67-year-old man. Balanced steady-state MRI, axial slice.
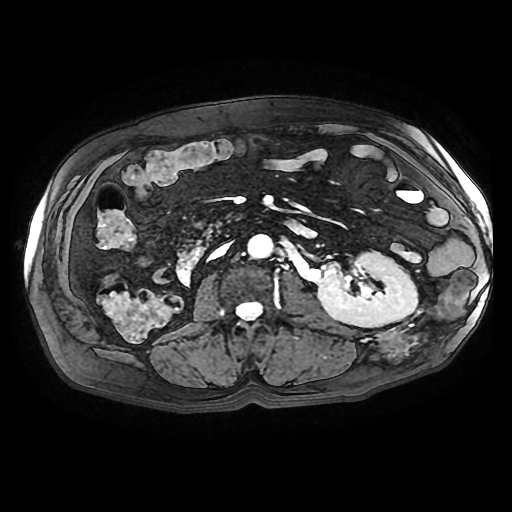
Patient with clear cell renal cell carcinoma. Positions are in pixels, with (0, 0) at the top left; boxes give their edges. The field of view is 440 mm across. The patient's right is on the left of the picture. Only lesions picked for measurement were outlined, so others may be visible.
Selected for measurement: The picture shows a mass in the posterior abdominal wall, 3.9 cm in long axis; box (left=375, top=330, right=420, bottom=365).